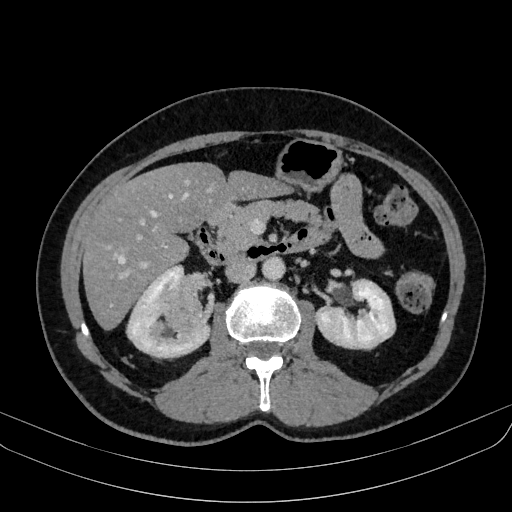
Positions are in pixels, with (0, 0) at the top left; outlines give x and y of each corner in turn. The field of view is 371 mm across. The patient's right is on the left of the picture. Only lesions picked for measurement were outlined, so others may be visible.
A right renal mass is seen (2.8 × 2.6 cm); <outline>181 295 191 296 196 298 201 307 201 315 198 324 195 327 188 330 179 330 170 327 166 321 164 314 167 304 173 298</outline>.
Axial slice of a venous-phase CT, soft-tissue window.